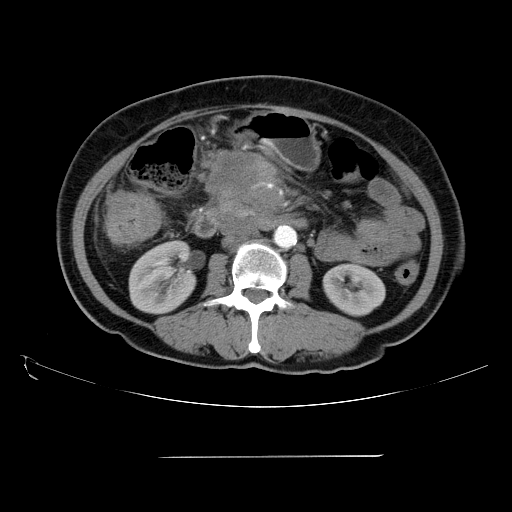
Picture 1: Contrast-enhanced CT, axial slice, soft-tissue window (W 350, L 50).
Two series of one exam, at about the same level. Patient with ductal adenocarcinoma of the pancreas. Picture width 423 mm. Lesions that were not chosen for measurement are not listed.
Tumor in the head of the pancreas: 68 × 56 mm, averaging 50 HU.
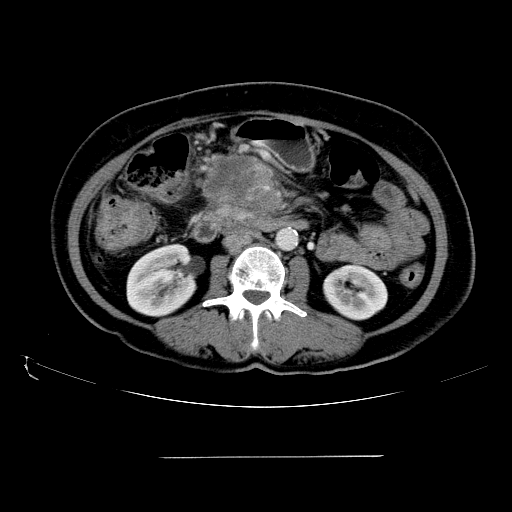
Picture 2: Contrast-enhanced CT, axial slice, soft-tissue window (W 300, L 70), mean of 3 thin slices.
The picture shows a tumor in the head of the pancreas, 68 × 59 mm, about 65 HU.
The tumor in the head of the pancreas measures 50 HU on picture 1 and 65 HU on picture 2.